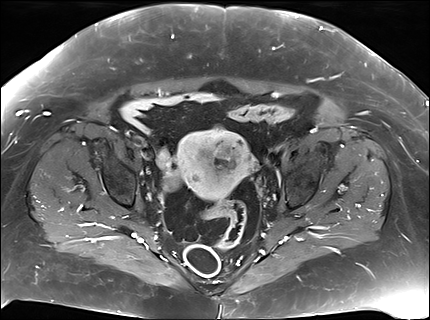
Picture 1: Axial slice of a post-contrast fat-suppressed T1-weighted MRI.
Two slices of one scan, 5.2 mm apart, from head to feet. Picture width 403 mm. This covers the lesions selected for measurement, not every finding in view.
- Uterus with the tumor inside it: 74 × 69 mm
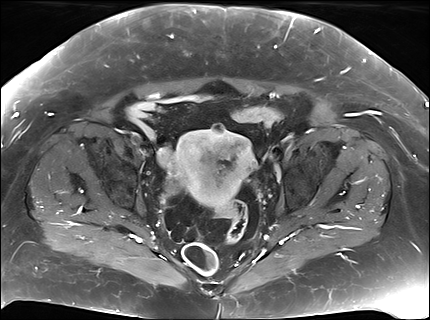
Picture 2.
- Uterus with the tumor inside it: 80 × 76 mm
Pathology of the tumor in the uterus: endometrial carcinoma, endometrioid type.